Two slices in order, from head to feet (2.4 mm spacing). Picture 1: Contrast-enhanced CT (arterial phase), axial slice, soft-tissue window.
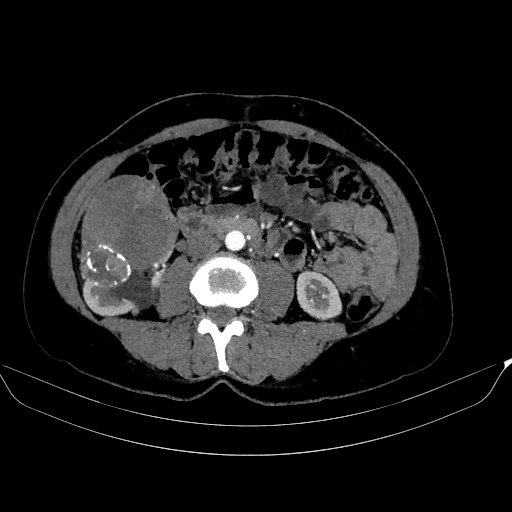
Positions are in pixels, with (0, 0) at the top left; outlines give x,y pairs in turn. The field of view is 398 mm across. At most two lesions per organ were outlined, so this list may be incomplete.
| Finding | Details | Position |
|---|---|---|
| Right renal lesion | 4.3 cm in long axis | outline (92,242,99,243,112,249,130,266,131,272,130,277,123,283,110,287,90,282,83,278,80,271,80,257,84,246) |
| Right renal mass | 7.5 × 6.7 cm | outline (119,176,137,176,154,183,167,200,177,225,172,246,141,269,133,267,124,256,93,237,85,224,88,205,97,189,108,180) |
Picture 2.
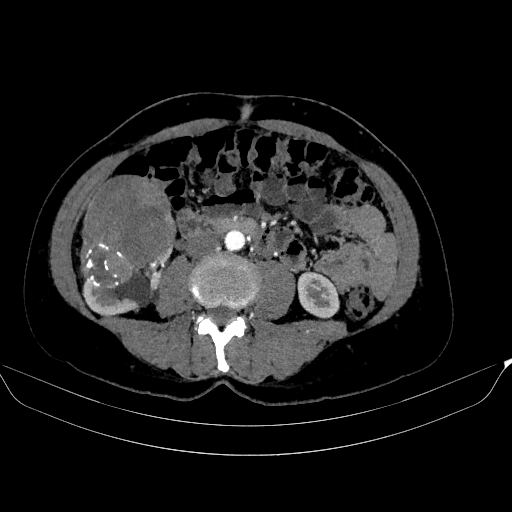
| Finding | Details | Position |
|---|---|---|
| Right renal lesion | 4.5 × 3.1 cm | outline (87,241,94,241,116,250,131,263,133,269,132,277,127,282,112,288,90,282,81,267,80,258,83,245) |
| Right renal mass | 7.4 × 6.9 cm | outline (121,175,139,176,161,186,168,200,170,214,175,224,176,230,171,243,140,267,121,252,89,236,84,227,89,203,100,185) |
Tissue diagnosis of the right renal mass: renal cell carcinoma of the clear cell type.